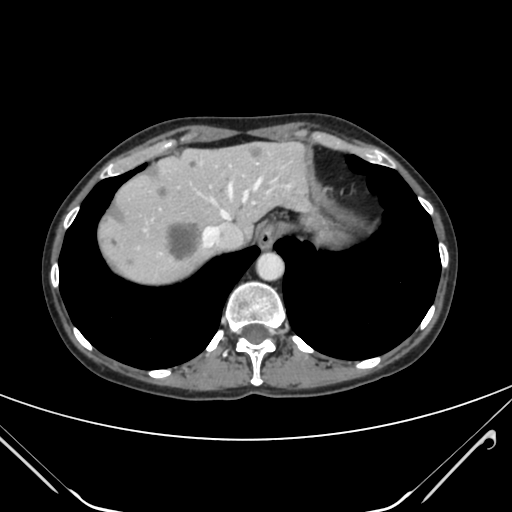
Picture 1: Axial slice of a contrast-enhanced CT, soft-tissue window.
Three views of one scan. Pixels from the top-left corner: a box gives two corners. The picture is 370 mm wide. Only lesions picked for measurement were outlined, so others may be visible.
[{"finding": "hepatic mass", "details": "32 × 30 mm", "box": "x1=164 y1=221 x2=202 y2=261"}]
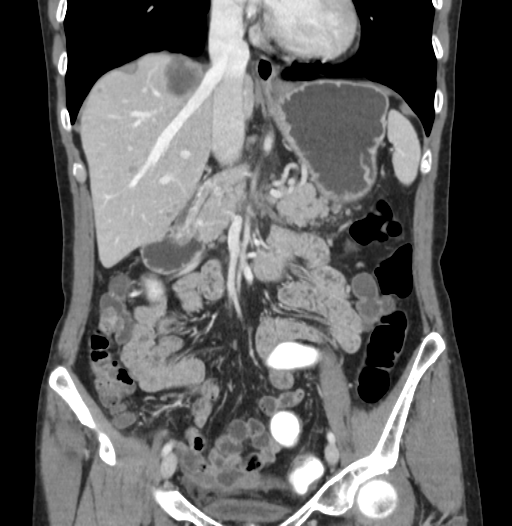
Picture 2: Contrast-enhanced CT, coronal reformat, soft-tissue window (W 400, L 50).
[{"finding": "hepatic mass", "details": "34 × 29 mm", "box": "x1=163 y1=55 x2=202 y2=99"}]
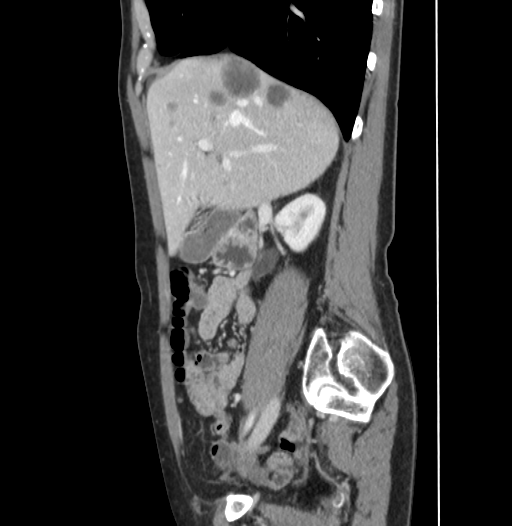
Picture 3: Contrast-enhanced CT, sagittal reformat, soft-tissue window.
[{"finding": "hepatic mass", "details": "36 × 29 mm", "box": "x1=219 y1=55 x2=261 y2=99"}, {"finding": "hepatic lesion", "details": "22 × 19 mm", "box": "x1=265 y1=82 x2=291 y2=110"}]
Whole hepatic mass: 33 × 28 × 32 mm (long axis, short axis, height); volume about 14 mL.